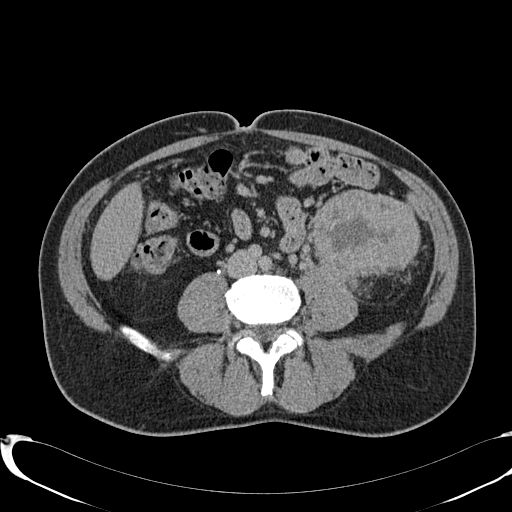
TECHNIQUE: Axial slice of a contrast-enhanced CT (delayed phase), soft-tissue window (W 400, L 40), mean of 3 thin slices.
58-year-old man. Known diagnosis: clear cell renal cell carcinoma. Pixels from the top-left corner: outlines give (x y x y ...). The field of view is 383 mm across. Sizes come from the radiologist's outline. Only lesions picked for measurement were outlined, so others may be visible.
FINDINGS: The outlined region in the left kidney is seen (7.9 cm in long axis, about 60 HU); outline (360 189 385 195 404 203 411 210 418 229 417 247 409 262 399 268 366 269 335 263 321 258 317 252 315 225 318 216 335 195 347 190).